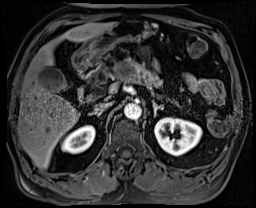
Picture 1: Axial slice of a post-contrast fat-suppressed T1-weighted MRI. 340 mm wide.
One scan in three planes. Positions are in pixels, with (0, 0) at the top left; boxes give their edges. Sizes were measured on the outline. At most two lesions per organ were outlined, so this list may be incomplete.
Selected for measurement: A mass in the head of the pancreas is seen (3.4 × 2.6 cm); box (left=112, top=60, right=135, bottom=81).
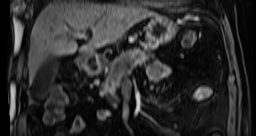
Picture 2: Coronal reformat of a post-contrast fat-suppressed T1-weighted MRI. 340 mm wide.
The picture shows a mass in the head of the pancreas, 4.5 × 2.6 cm; box (left=109, top=55, right=137, bottom=75).
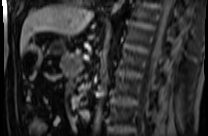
Picture 3: Post-contrast fat-suppressed T1-weighted MRI, sagittal reformat. 276 mm wide.
A mass in the head of the pancreas is seen (3.2 cm in long axis); box (left=60, top=55, right=81, bottom=75).
Over the whole scan the mass in the head of the pancreas measures 3.4 × 2.6 × 2.8 cm (long axis, short axis, height), about 15 mL.
The mass in the head of the pancreas proved to be pancreatic ductal adenocarcinoma.